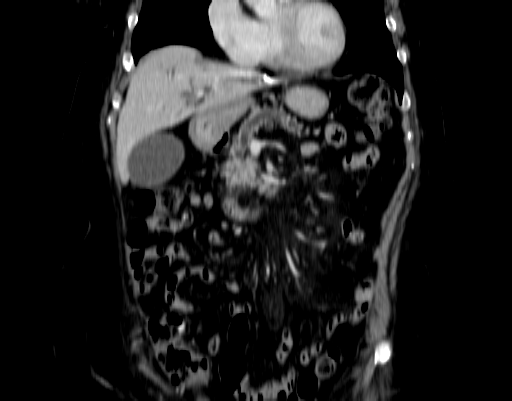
TECHNIQUE: Contrast-enhanced CT, coronal reformat, soft-tissue window (W 300, L 70).
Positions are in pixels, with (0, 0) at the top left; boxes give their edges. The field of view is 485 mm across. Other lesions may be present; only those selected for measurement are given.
FINDINGS: The picture shows a mass in the head of the pancreas, 2.1 cm in long axis, averaging 55 HU; box (left=231, top=150, right=246, bottom=168).
IMPRESSION: Tissue diagnosis of the mass in the head of the pancreas: ductal adenocarcinoma of the pancreas.